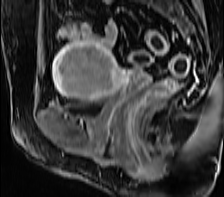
Post-contrast fat-suppressed T1-weighted MRI, sagittal reformat.
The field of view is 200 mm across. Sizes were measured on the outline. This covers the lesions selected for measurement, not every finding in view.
- Uterus (wall and tumor together): 65 × 57 mm
Pathology of the tumor in the uterus: endometrial carcinoma, endometrioid type.